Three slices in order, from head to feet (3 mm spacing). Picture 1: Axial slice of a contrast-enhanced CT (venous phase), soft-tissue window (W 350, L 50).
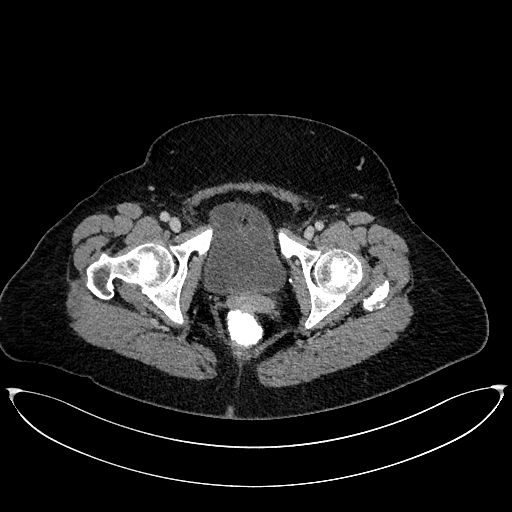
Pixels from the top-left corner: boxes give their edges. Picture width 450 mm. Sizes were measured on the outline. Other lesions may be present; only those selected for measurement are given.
The picture shows the edge of the uterus, 4.5 cm in long axis; box (left=225, top=293, right=274, bottom=313).
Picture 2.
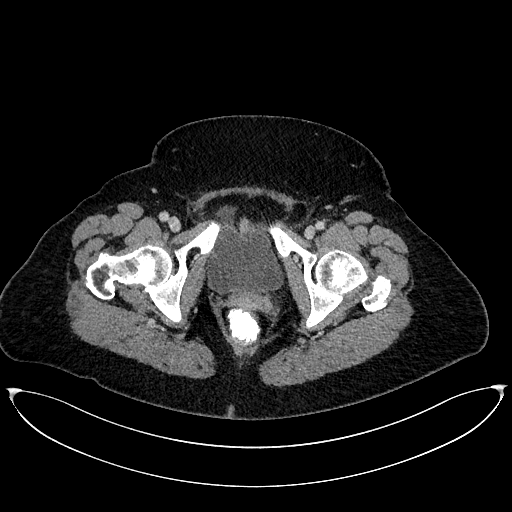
The picture shows the outer part of the uterus, 4.2 × 1.6 cm; box (left=226, top=293, right=273, bottom=313).
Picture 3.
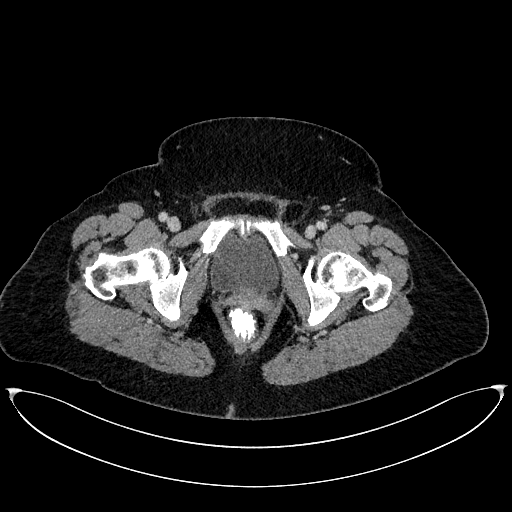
The edge of the uterus is seen (4.0 × 1.4 cm); box (left=224, top=292, right=268, bottom=309).